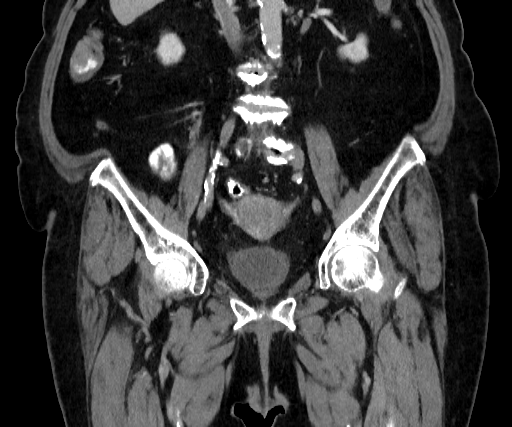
Venous-phase CT, coronal reformat, soft-tissue window (W 360, L 60).
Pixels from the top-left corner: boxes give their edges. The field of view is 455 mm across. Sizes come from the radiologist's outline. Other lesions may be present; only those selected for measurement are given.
[{"finding": "uterus with the tumor inside it", "details": "48 × 42 mm", "box": "(left=235, top=194, right=287, bottom=240)"}]
The tumor in the uterus proved to be endometrioid adenocarcinoma of the endometrium.